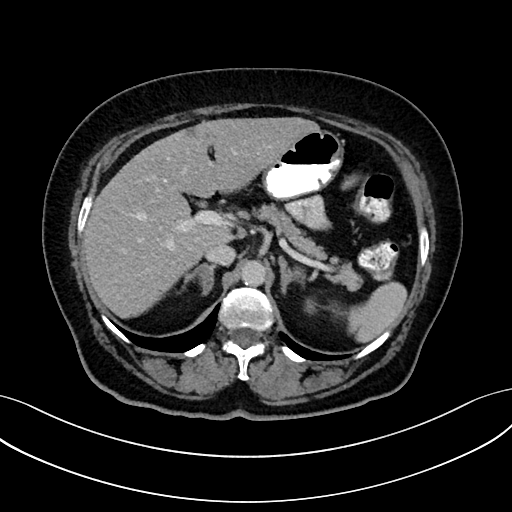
Axial slice of a contrast-enhanced CT (venous phase), soft-tissue window (W 360, L 60), mean of 3 thin slices.
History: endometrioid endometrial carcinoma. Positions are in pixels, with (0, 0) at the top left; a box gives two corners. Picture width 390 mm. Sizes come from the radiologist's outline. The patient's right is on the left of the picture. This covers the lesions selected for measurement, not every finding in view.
Selected for measurement: Right adrenal mass: 2.6 × 1.2 cm, mean 50 HU; box x1=196 y1=263 x2=212 y2=296.